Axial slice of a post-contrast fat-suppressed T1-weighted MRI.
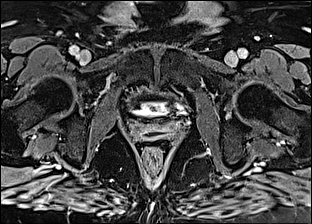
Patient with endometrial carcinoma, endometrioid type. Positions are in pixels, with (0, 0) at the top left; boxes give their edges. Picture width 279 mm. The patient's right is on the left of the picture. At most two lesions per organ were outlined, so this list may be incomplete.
The picture shows the outer part of the uterus, 4.5 × 1.7 cm; box (left=129, top=123, right=177, bottom=141).